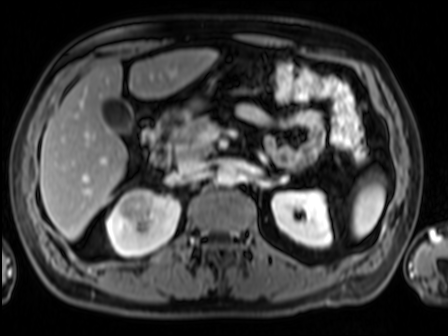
Axial slice of a post-contrast fat-suppressed T1-weighted MRI.
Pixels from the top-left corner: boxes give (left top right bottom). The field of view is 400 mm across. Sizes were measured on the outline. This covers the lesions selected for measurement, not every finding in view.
- Outer part of the mass in the right kidney: 39 × 31 mm; box (116 190 158 224)